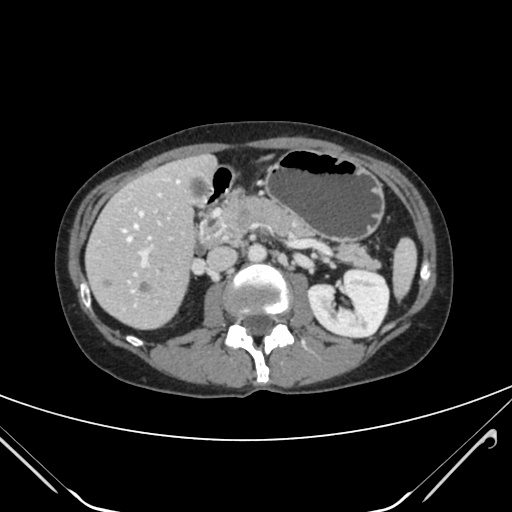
Picture 1: Contrast-enhanced CT, axial slice, soft-tissue window (W 400, L 50).
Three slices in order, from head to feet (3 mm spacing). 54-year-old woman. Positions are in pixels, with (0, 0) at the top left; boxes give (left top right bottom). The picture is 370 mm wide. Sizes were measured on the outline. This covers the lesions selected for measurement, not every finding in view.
FINDINGS: Outer part of the mass in the head of the pancreas: 18 × 14 mm; box (235 197 254 221).
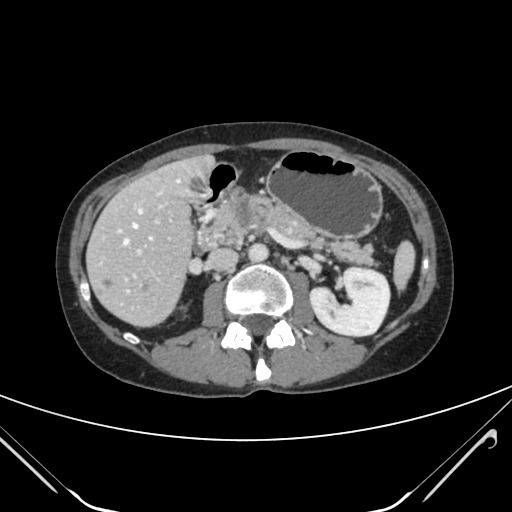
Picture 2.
FINDINGS: A mass in the head of the pancreas is seen (23 mm in long axis, about 70 HU); box (231 196 258 226).
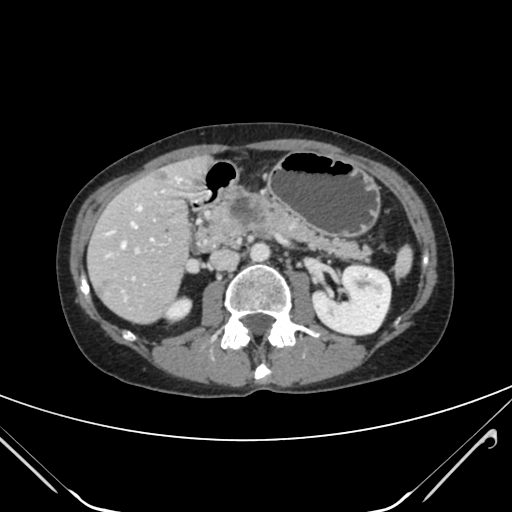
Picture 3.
FINDINGS: The picture shows a mass in the head of the pancreas, 28 mm in long axis, about 50 HU; box (227 191 264 227).
IMPRESSION: Tissue diagnosis of the mass in the head of the pancreas: ductal adenocarcinoma of the pancreas.